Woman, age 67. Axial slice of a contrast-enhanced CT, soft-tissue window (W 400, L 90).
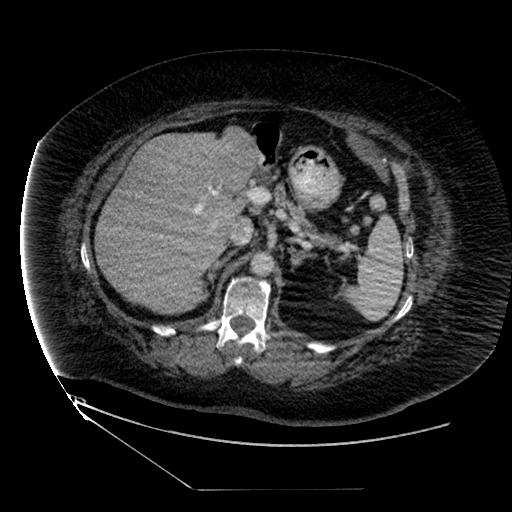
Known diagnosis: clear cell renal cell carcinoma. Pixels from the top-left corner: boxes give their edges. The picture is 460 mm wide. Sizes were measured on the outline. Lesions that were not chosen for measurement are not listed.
[{"finding": "lesion in the right adrenal gland (no. 1)", "details": "12 × 8 mm, averaging −50 HU", "box": "(left=205, top=281, right=213, bottom=293)"}, {"finding": "lesion in the right adrenal gland (no. 2)", "details": "12 × 10 mm, mean 35 HU", "box": "(left=209, top=265, right=220, bottom=276)"}]